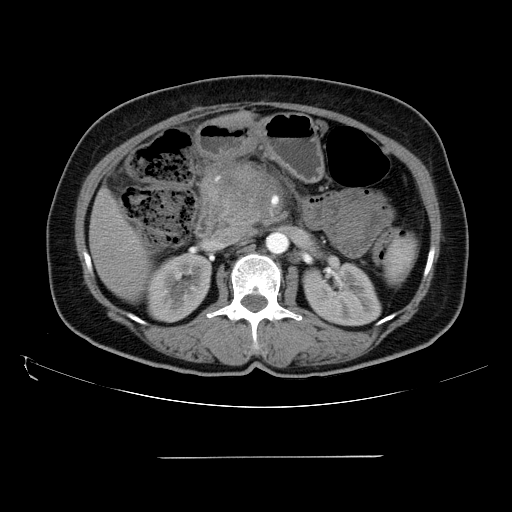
Picture 1: Axial slice of a contrast-enhanced CT, soft-tissue window (W 350, L 50).
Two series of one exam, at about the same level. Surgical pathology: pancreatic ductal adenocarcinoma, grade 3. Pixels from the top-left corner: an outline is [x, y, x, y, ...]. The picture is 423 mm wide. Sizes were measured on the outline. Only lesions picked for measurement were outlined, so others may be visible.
Measured lesion:
- Mass in the head of the pancreas: 63 mm in long axis, mean 65 HU; outline [233, 164, 251, 165, 268, 173, 279, 183, 283, 196, 282, 208, 275, 215, 249, 224, 226, 224, 218, 215, 218, 195, 213, 185, 213, 177]
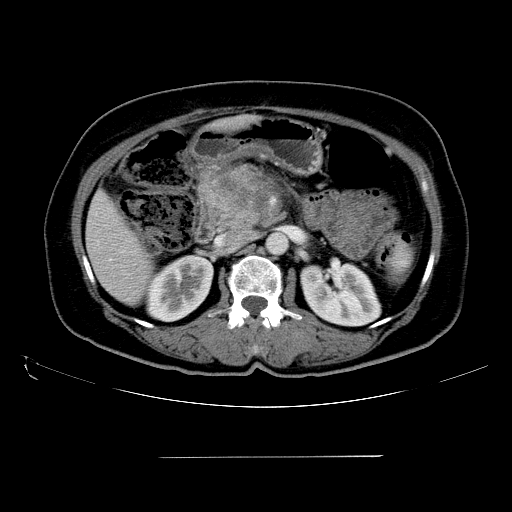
Picture 2: Contrast-enhanced CT, axial slice, soft-tissue window (W 300, L 70), mean of 3 thin slices.
- Mass in the head of the pancreas: 76 × 58 mm, averaging 80 HU; outline [247, 163, 254, 165, 277, 189, 285, 216, 266, 226, 233, 228, 217, 225, 200, 192, 205, 172]
The mass in the head of the pancreas measures 65 HU on picture 1 and 80 HU on picture 2.